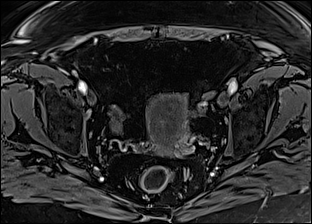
Picture 1: Post-contrast fat-suppressed T1-weighted MRI, axial slice.
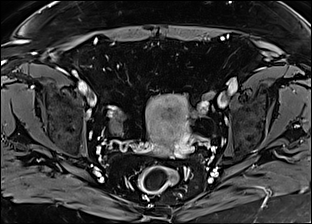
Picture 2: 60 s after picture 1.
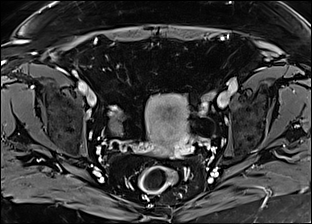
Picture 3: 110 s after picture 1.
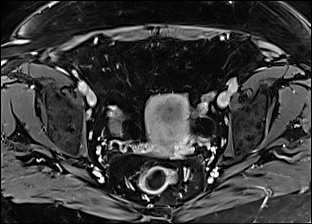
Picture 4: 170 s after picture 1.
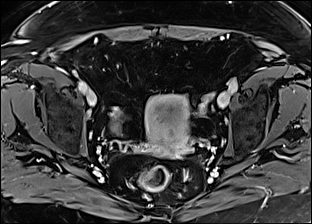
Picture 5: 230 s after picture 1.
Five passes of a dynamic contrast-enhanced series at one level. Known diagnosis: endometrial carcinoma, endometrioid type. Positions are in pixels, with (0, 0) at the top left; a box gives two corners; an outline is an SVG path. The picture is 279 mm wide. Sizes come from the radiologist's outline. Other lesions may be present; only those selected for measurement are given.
- Uterine tumor (part 1 of 2): 26 mm in long axis; outline M165 101L176 102L179 105V114L173 122L160 124L154 119L153 109L157 103Z
- Uterine tumor (part 2 of 2): 10 × 9 mm; box x1=165 y1=129 x2=175 y2=138